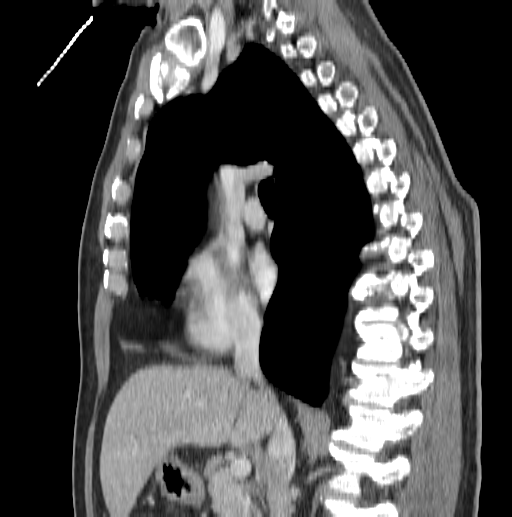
CT, sagittal reformat, soft-tissue window (W 400, L 40).
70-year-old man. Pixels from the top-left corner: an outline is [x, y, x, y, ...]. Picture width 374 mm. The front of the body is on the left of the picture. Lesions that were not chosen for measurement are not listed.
A peripancreatic lymph node is seen (28 × 10 mm); outline [257, 451, 264, 452, 267, 456, 265, 466, 268, 478, 266, 486, 264, 487, 258, 487, 254, 478, 255, 473, 259, 466, 253, 458, 253, 454].